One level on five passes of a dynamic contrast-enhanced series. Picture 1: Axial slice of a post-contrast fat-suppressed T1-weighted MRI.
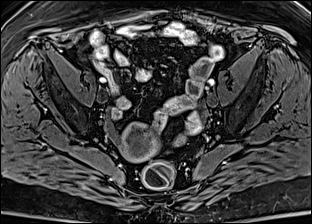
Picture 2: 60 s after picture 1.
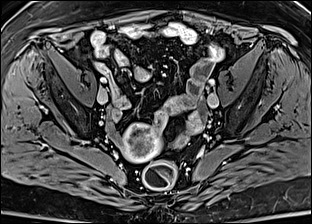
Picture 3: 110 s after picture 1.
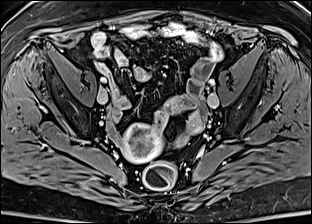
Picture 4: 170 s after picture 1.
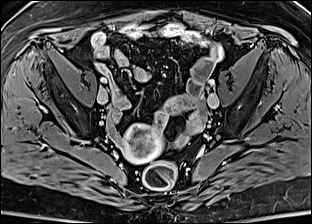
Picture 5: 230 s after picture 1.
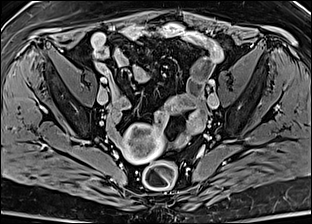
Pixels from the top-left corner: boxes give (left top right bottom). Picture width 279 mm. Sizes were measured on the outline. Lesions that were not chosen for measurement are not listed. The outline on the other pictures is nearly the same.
FINDINGS: The picture shows the tumor-bearing uterus, 4.0 × 3.6 cm; box (122 123 163 163).
Compared with picture 1, the tumor-bearing uterus has a signal of 1.5× on picture 2, 1.6× on picture 3, 1.6× on picture 4 and 1.6× on picture 5.
IMPRESSION: Pathology of the tumor in the uterus: endometrioid adenocarcinoma of the endometrium.